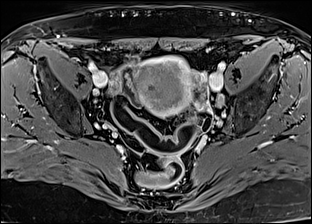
Picture 1: Axial slice of a post-contrast fat-suppressed T1-weighted MRI.
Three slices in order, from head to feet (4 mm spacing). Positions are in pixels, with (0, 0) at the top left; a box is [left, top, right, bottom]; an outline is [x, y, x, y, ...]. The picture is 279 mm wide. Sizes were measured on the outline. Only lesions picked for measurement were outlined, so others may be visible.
The outer part of the right pelvic lymph node is seen (4 mm in short axis); box [93, 99, 97, 103]. The tumor-bearing uterus is seen (60 × 56 mm); outline [170, 55, 181, 57, 190, 69, 192, 98, 183, 110, 167, 116, 158, 116, 139, 100, 132, 78, 133, 69, 148, 59]. A left pelvic lymph node is seen (14 × 9 mm); outline [217, 93, 223, 93, 225, 99, 223, 105, 220, 107, 217, 107, 216, 105, 216, 94].
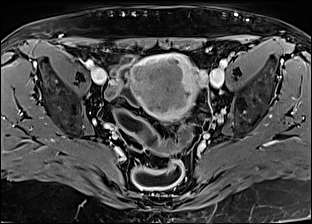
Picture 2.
Tumor-bearing uterus: 64 × 61 mm; outline [164, 53, 182, 54, 197, 71, 197, 94, 192, 107, 180, 117, 171, 120, 159, 119, 146, 112, 134, 97, 129, 84, 132, 67, 146, 57].
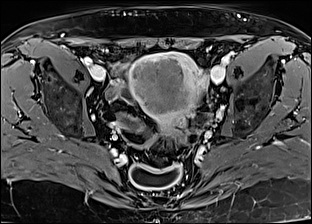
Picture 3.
The tumor-bearing uterus is seen (66 × 64 mm); outline [182, 53, 189, 56, 197, 68, 194, 104, 184, 114, 160, 122, 141, 109, 130, 90, 128, 73, 137, 59, 147, 55].
The tumor in the uterus proved to be endometrioid adenocarcinoma of the endometrium.